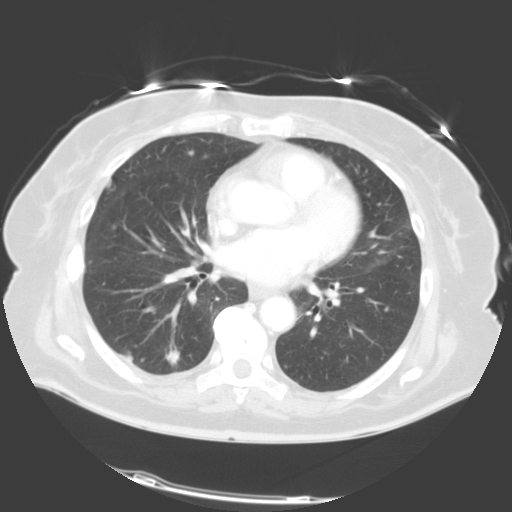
CT, axial slice through the chest, lung window, mean of 3 thin slices.
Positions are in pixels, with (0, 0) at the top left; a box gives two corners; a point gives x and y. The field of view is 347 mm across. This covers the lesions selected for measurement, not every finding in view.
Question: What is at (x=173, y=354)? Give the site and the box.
Answer: Right pulmonary lesion, 1.1 × 0.8 cm; box x1=168 y1=350 x2=180 y2=363.